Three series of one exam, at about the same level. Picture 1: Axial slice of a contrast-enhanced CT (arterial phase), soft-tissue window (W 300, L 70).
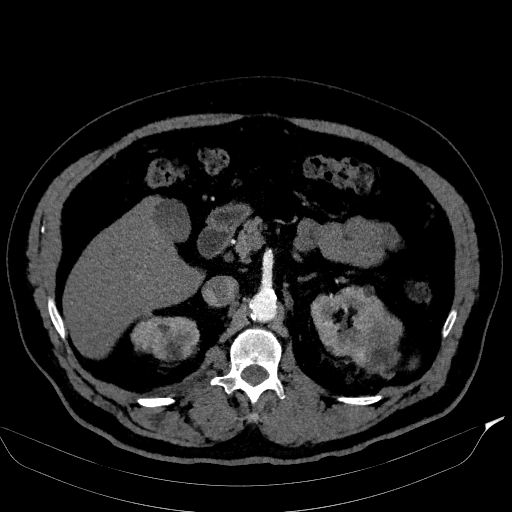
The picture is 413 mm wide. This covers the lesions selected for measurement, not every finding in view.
- Left renal mass: 55 × 38 mm, mean 35 HU
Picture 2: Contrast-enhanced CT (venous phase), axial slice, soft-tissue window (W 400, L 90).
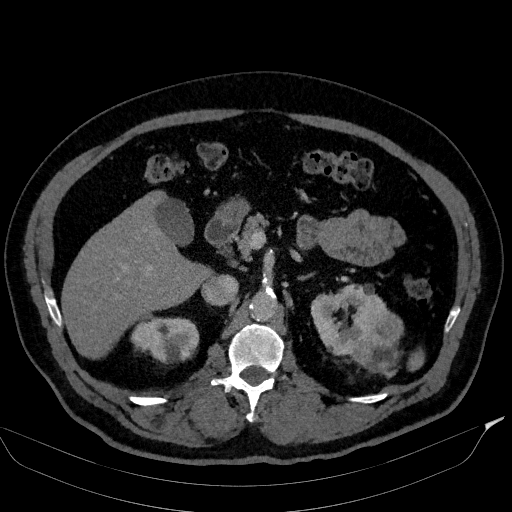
- Left renal mass: 63 × 44 mm, mean 65 HU
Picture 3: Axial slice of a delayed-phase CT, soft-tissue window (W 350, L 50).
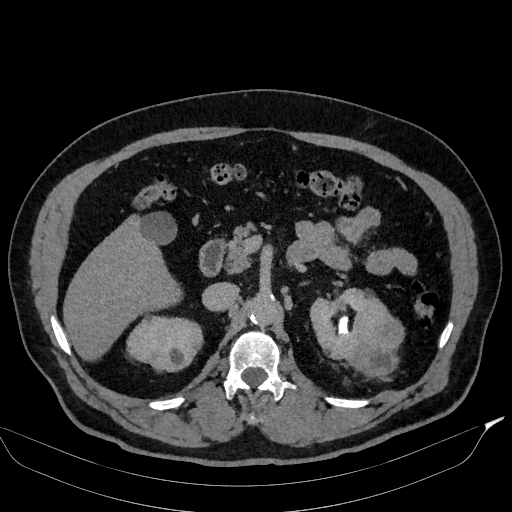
- Left renal mass: 59 × 44 mm, about 50 HU
The left renal mass measures 35 HU on picture 1 (arterial phase), 65 HU on picture 2 (venous phase) and 50 HU on picture 3 (delayed phase).
Tissue diagnosis of the left renal mass: renal cell carcinoma of the clear cell type.